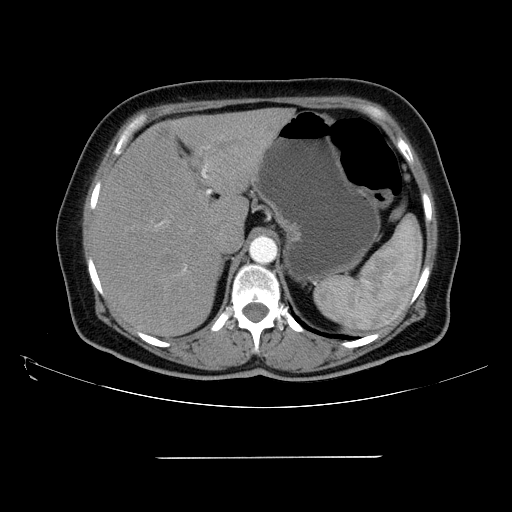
Picture 1: Contrast-enhanced CT, axial slice, soft-tissue window (W 350, L 50).
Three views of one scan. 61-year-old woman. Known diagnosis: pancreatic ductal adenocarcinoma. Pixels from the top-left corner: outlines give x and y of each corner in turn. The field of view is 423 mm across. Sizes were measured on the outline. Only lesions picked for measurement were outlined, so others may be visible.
Lesion in the liver: 19 mm in long axis, averaging 55 HU; <outline>166 121 172 124 173 128 173 136 171 141 168 143 165 143 158 140 153 133 153 129 155 126</outline>.
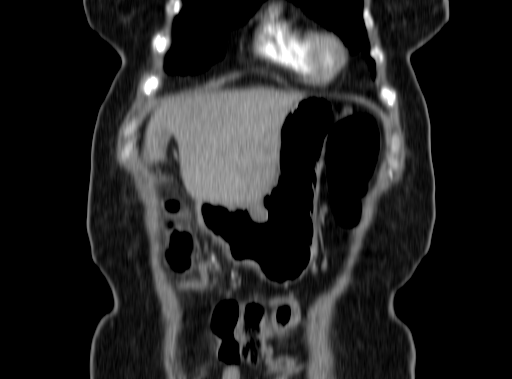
Picture 2: Coronal reformat of a contrast-enhanced CT, soft-tissue window (W 350, L 50).
A lesion in the liver is seen (22 × 16 mm, about 55 HU); <outline>170 124 173 131 169 135 165 145 155 145 152 125</outline>.
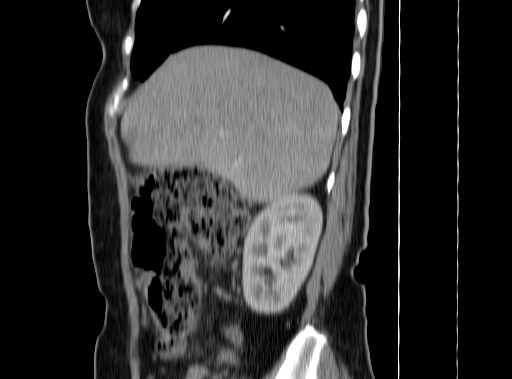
Picture 3: Contrast-enhanced CT, sagittal reformat, soft-tissue window (W 350, L 50).
A lesion in the liver is seen (21 × 21 mm, averaging 55 HU); <outline>123 124 141 124 144 127 139 135 141 138 137 145 128 145 124 142 121 132 121 126</outline>.
In three dimensions the lesion in the liver is 20 × 17 mm across and 18 mm from top to bottom, with a volume near 3.0 mL.